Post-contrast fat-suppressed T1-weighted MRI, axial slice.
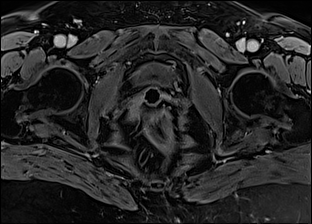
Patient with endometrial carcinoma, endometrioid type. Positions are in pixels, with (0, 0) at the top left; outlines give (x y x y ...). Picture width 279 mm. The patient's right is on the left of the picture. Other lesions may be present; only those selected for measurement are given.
Edge of the uterus: 2.7 × 1.3 cm; outline (143 96 143 103 139 117 134 120 127 121 127 116 129 103 137 97).